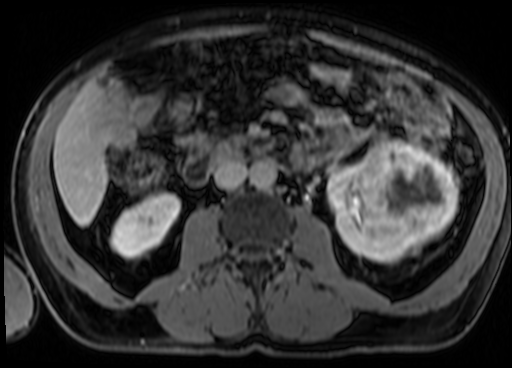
Picture 1: Post-contrast fat-suppressed T1-weighted MRI, axial slice.
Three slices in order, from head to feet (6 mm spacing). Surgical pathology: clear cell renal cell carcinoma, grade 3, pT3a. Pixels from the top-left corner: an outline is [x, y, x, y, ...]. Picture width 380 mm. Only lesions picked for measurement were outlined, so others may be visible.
FINDINGS: A mass in the left kidney is seen (8.5 cm in long axis); outline [392, 137, 405, 141, 454, 172, 456, 202, 451, 222, 445, 230, 417, 237, 384, 240, 377, 239, 363, 227, 360, 220, 360, 160, 377, 139].
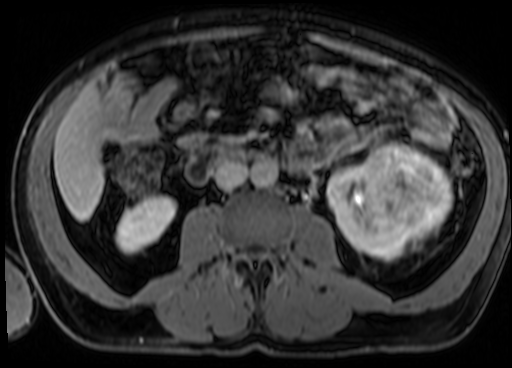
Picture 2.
FINDINGS: Mass in the left kidney: 7.1 × 6.6 cm; outline [386, 145, 403, 148, 425, 159, 445, 174, 448, 178, 448, 199, 444, 213, 438, 223, 423, 228, 386, 232, 368, 221, 364, 212, 364, 165, 379, 148].
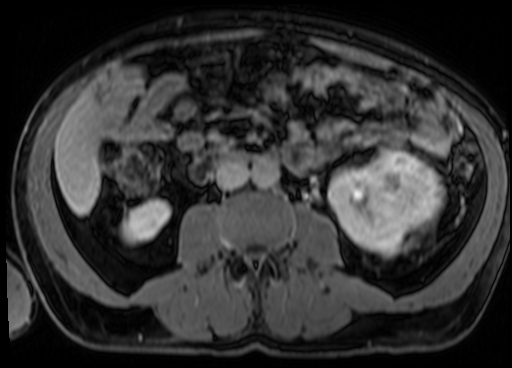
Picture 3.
FINDINGS: A mass in the left kidney is seen (5.9 cm in long axis); outline [393, 154, 415, 161, 431, 171, 439, 181, 439, 198, 433, 214, 424, 220, 392, 224, 377, 220, 368, 204, 370, 166, 383, 156].